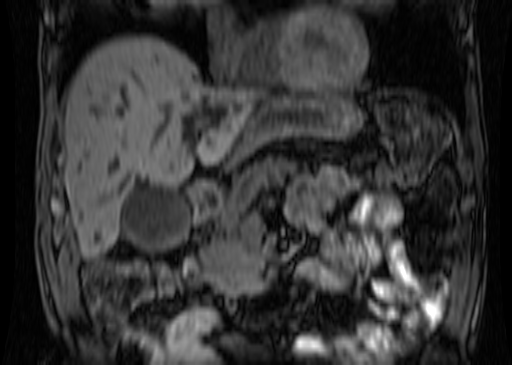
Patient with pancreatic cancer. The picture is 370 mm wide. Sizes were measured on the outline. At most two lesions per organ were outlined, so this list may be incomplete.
A pancreatic mass is seen (55 × 40 mm).
Coronal reformat of a fat-suppressed T1-weighted MRI.